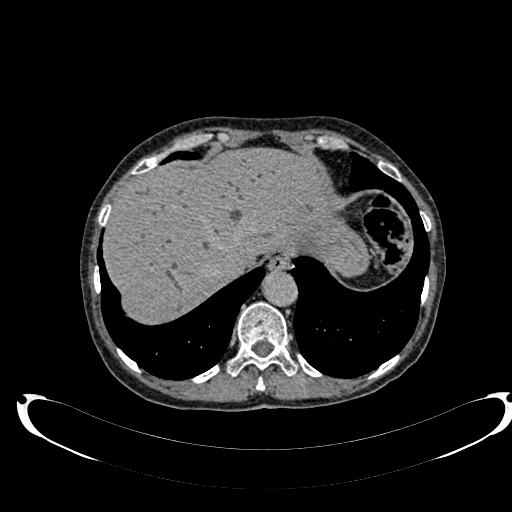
Axial slice of a contrast-enhanced CT, soft-tissue window (W 350, L 50).
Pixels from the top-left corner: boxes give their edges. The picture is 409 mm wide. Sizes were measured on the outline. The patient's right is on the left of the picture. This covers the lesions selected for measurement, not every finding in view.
[{"finding": "lesion in the liver", "details": "11 mm in long axis, about −5 HU", "box": "(left=229, top=209, right=241, bottom=221)"}]